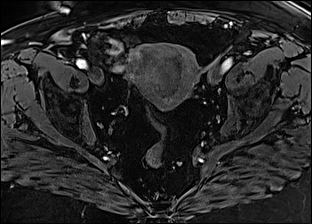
Picture 1: Post-contrast fat-suppressed T1-weighted MRI, axial slice.
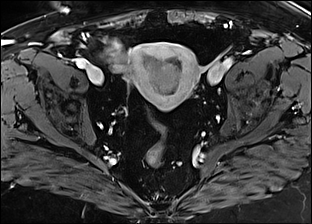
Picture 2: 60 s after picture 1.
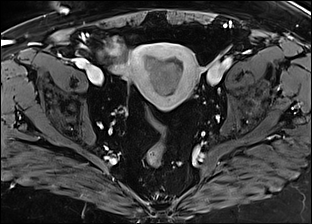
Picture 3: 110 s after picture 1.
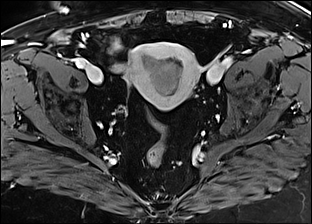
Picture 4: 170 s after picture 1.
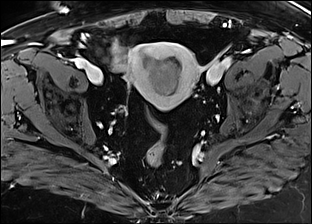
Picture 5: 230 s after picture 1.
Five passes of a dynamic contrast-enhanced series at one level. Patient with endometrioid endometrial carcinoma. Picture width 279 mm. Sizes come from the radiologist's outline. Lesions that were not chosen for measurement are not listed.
The picture shows the tumor-bearing uterus, 66 × 58 mm.
Compared with picture 1, the tumor-bearing uterus has a signal of 2.1× on picture 2, 2.1× on picture 3, 2.1× on picture 4 and 2.1× on picture 5.